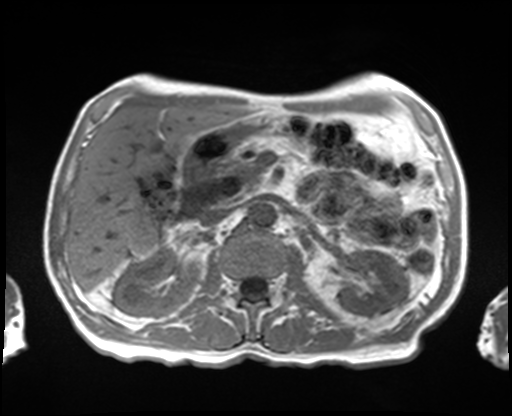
TECHNIQUE: T1-weighted MRI, axial slice.
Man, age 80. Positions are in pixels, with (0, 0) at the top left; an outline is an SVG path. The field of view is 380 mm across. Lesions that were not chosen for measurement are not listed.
FINDINGS: Tumor in the head of the pancreas: 2.3 × 1.6 cm; outline M244 164L253 167L260 166L265 168L266 171L253 184H246L236 174L237 168L239 165Z.
IMPRESSION: Tissue diagnosis of the tumor in the head of the pancreas: ductal adenocarcinoma of the pancreas.